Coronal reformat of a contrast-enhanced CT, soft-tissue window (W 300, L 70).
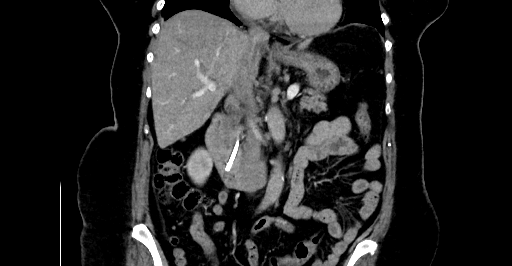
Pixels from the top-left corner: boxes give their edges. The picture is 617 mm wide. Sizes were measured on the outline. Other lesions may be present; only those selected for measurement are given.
Selected for measurement:
- Mass in the head of the pancreas: 2.5 × 1.9 cm, about 60 HU; box (left=218, top=118, right=235, bottom=134)
Tissue diagnosis of the mass in the head of the pancreas: ductal adenocarcinoma of the pancreas.